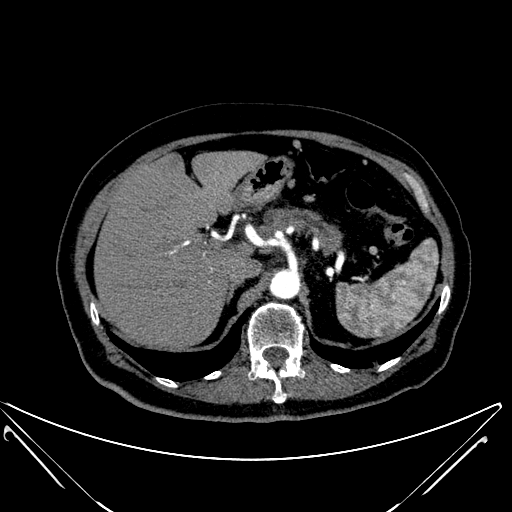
Picture 1: Axial slice of a contrast-enhanced CT, soft-tissue window (W 300, L 70).
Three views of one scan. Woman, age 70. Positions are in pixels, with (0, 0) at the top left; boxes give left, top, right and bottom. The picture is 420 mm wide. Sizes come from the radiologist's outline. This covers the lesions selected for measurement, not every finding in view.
The region outlined for the mass in the pancreas is seen; <box>263 210 276 223</box>.
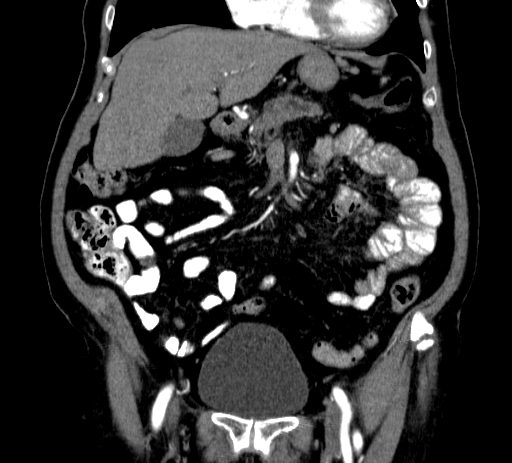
Picture 2: Coronal reformat of a contrast-enhanced CT, soft-tissue window (W 300, L 70).
The region outlined for the mass in the pancreas is seen; <box>262 99 276 116</box>.
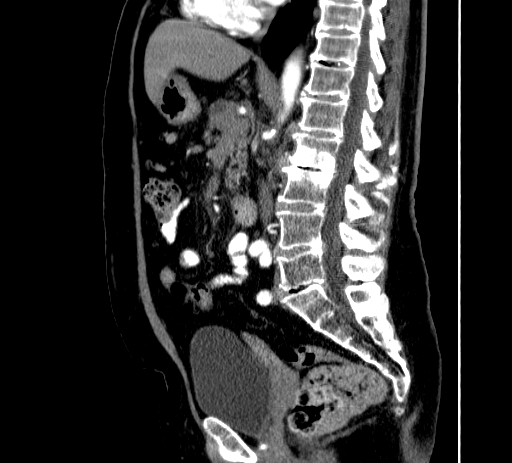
Picture 3: Contrast-enhanced CT, sagittal reformat, soft-tissue window (W 300, L 70).
Region outlined for the mass in the pancreas: <box>209 99 224 117</box>.